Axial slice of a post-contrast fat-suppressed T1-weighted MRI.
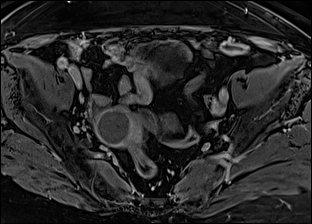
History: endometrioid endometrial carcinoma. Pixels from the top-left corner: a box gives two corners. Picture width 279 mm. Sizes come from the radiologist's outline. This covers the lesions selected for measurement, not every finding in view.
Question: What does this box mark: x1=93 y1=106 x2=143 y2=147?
Answer: Outer part of the uterus, 4.7 cm in long axis.